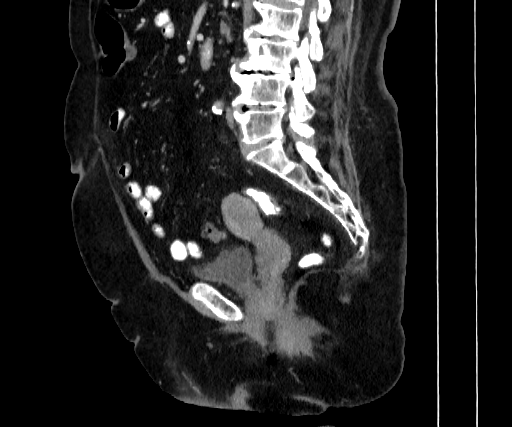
Sagittal reformat of a contrast-enhanced CT (venous phase), soft-tissue window (W 360, L 60).
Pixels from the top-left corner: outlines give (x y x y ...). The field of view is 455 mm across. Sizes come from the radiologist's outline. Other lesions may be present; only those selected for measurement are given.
- Uterus (wall and tumor together): 91 × 35 mm, about 60 HU; outline (229 194 248 197 254 204 263 227 276 231 291 252 290 258 282 272 282 281 261 281 257 271 255 245 227 227 222 213 222 200)
Tissue diagnosis of the tumor in the uterus: endometrioid adenocarcinoma of the endometrium.